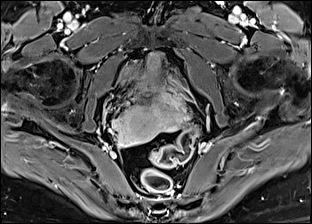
Oblique axial slice of a post-contrast fat-suppressed T1-weighted MRI.
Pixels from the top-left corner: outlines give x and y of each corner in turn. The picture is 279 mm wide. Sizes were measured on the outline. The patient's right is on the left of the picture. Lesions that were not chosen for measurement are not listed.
[{"finding": "uterus", "details": "3.4 × 2.9 cm", "outline": "<outline>148 109 153 111 159 120 159 129 157 133 148 139 141 141 133 142 128 140 124 133 123 125 124 118 126 114 133 110</outline>"}]